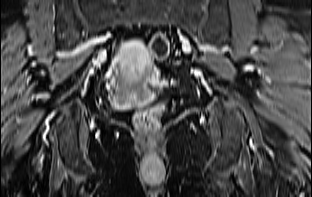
TECHNIQUE: Coronal reformat of a post-contrast fat-suppressed T1-weighted MRI.
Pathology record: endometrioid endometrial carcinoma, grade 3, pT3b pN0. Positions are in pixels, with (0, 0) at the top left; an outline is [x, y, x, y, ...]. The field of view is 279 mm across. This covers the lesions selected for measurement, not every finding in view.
FINDINGS: The picture shows the uterus with the tumor inside it, 67 × 37 mm; outline [130, 38, 136, 38, 153, 54, 150, 56, 154, 76, 149, 80, 147, 87, 155, 96, 144, 106, 121, 111, 115, 109, 110, 102, 118, 83, 116, 75, 118, 72, 114, 68, 116, 62, 114, 57, 123, 43].